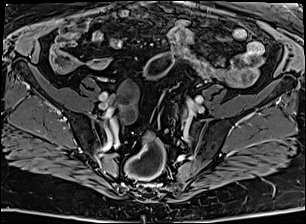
TECHNIQUE: Axial slice of a post-contrast fat-suppressed T1-weighted MRI.
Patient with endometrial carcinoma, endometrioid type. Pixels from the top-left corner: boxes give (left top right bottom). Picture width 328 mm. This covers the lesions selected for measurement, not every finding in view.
FINDINGS: The picture shows the outer part of the right ovarian lesion, 48 mm in long axis; box (116 80 139 124).